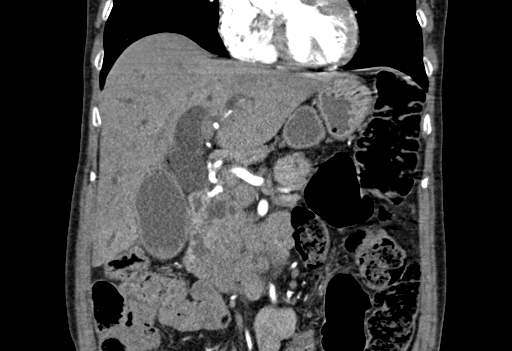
TECHNIQUE: Coronal reformat of a contrast-enhanced CT, soft-tissue window (W 350, L 50).
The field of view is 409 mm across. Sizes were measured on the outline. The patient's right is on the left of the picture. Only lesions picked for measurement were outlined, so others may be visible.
FINDINGS: Mass in the head of the pancreas: 34 mm in long axis, averaging 55 HU.
IMPRESSION: The mass in the head of the pancreas proved to be pancreatic ductal adenocarcinoma.